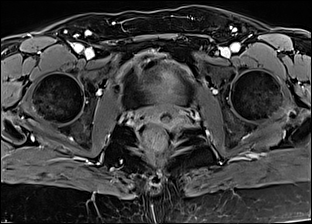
Axial slice of a post-contrast fat-suppressed T1-weighted MRI.
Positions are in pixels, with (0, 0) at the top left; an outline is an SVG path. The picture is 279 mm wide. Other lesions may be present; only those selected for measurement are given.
- Edge of the uterus: 27 × 27 mm; outline M166 70L176 75L181 80V84L176 91V96L171 99L161 97L153 91V86L157 83L160 74Z